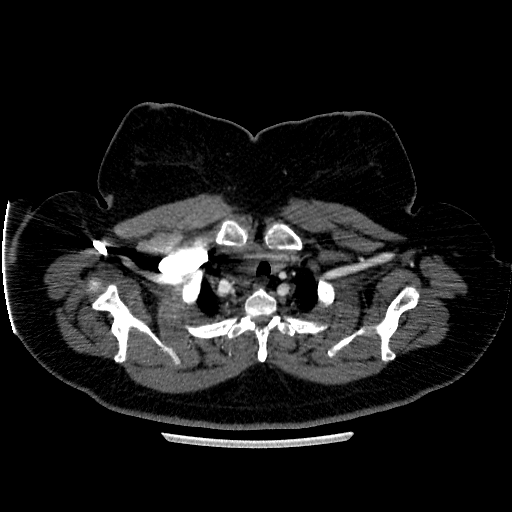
Picture 1: Axial slice of an arterial-phase CT, soft-tissue window (W 400, L 90), mean of 3 thin slices.
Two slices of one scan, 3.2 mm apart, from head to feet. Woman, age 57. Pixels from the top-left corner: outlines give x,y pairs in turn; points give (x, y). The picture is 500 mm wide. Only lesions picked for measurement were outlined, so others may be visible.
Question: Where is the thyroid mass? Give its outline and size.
Answer: Outline (254,243,260,246,261,251,253,278,248,284,238,284,222,274,219,266,217,250,221,247,237,247), 4.6 × 4.5 cm, about −30 HU.
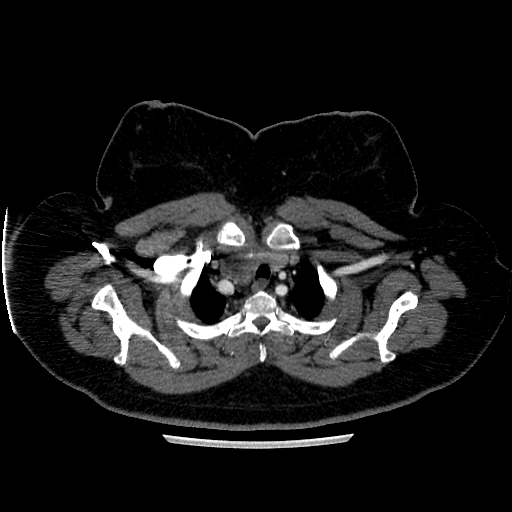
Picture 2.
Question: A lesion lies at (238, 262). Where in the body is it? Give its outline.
Answer: Thyroid mass, 4.9 × 4.4 cm, about 15 HU; outline (251,242,259,244,264,248,265,254,249,282,240,284,221,273,217,252,219,245,230,247).